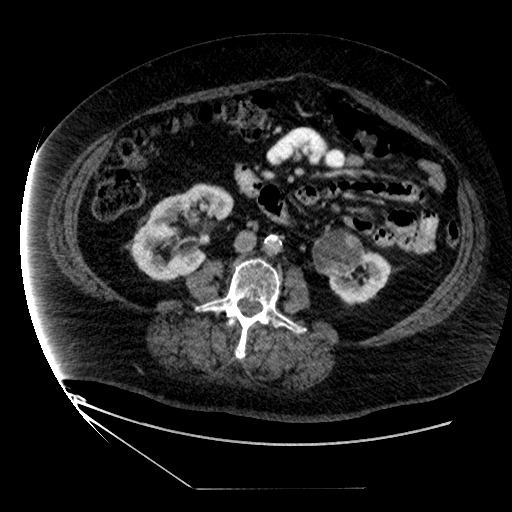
Contrast-enhanced CT, axial slice, soft-tissue window (W 400, L 90).
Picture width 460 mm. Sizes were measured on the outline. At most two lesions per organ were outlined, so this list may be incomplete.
Selected for measurement:
- Mass in the left kidney: 47 × 41 mm, mean 50 HU
The mass in the left kidney proved to be renal cell carcinoma of the clear cell type.